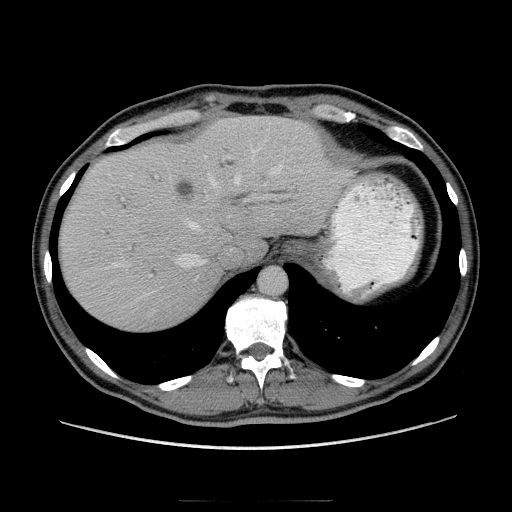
Picture 1: Axial slice of a contrast-enhanced CT, soft-tissue window (W 360, L 60).
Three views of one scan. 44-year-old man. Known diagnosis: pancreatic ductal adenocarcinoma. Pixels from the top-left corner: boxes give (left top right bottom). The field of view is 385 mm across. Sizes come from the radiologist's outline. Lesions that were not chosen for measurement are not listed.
FINDINGS: Lesion in the liver: 15 mm in long axis, mean 30 HU; box (174 179 193 196).
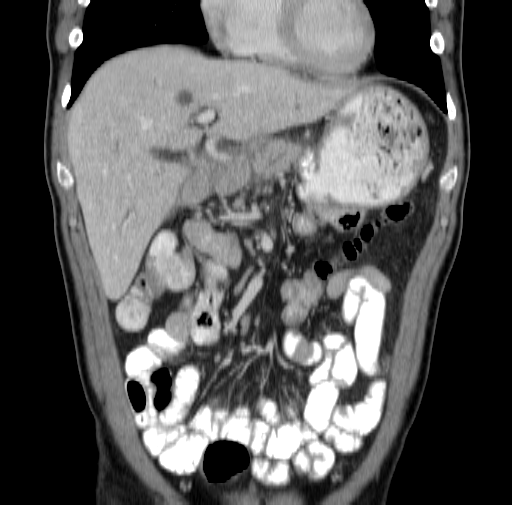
Picture 2: Coronal reformat of a contrast-enhanced CT, soft-tissue window (W 360, L 60).
FINDINGS: A lesion in the liver is seen (15 × 14 mm, about 30 HU); box (174 90 193 105).
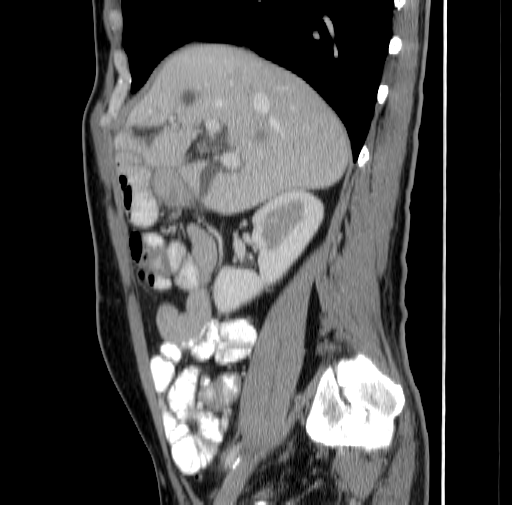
Picture 3: Sagittal reformat of a contrast-enhanced CT, soft-tissue window (W 360, L 60).
FINDINGS: Lesion in the liver: 14 mm in long axis, averaging 30 HU; box (179 90 196 105).
Whole lesion in the liver: 15 × 14 × 12 mm (long axis, short axis, height); volume about 1.5 mL.